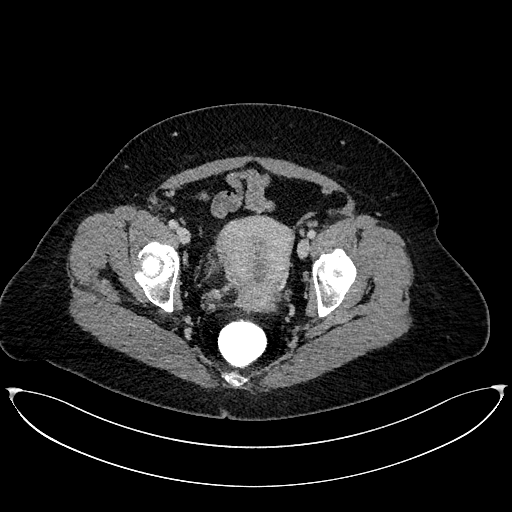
Picture 1: Axial slice of a contrast-enhanced CT (venous phase), soft-tissue window (W 350, L 50).
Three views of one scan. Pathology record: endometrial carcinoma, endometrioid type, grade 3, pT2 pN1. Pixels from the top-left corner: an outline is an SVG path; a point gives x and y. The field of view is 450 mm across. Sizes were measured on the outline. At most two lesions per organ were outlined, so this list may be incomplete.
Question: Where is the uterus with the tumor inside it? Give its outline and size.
Answer: Outline M265 216L286 225L294 235L289 270L276 294V308L272 311H255L237 307V289L228 281L218 256L219 234L227 223L237 219Z, 8.7 × 6.9 cm, about 90 HU.
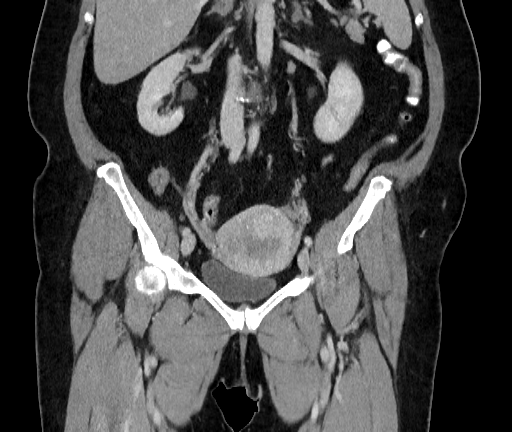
Picture 2: Coronal reformat of a contrast-enhanced CT (venous phase), soft-tissue window (W 350, L 50).
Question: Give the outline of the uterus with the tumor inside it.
Answer: Outline M253 205H269L281 210L298 239L288 265L269 276L242 274L213 255L219 240L215 235L227 220Z, 7.7 × 6.4 cm, about 90 HU.
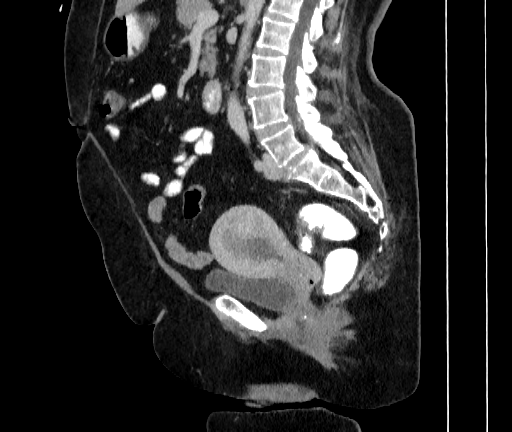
Picture 3: Contrast-enhanced CT (venous phase), sagittal reformat, soft-tissue window (W 350, L 50).
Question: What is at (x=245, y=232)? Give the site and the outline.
Answer: Uterus with the tumor inside it, 10.6 cm in long axis, averaging 85 HU; outline M238 205H253L268 213L293 248L312 258L319 267L321 274L311 294L293 296V289L284 281L254 279L222 267L213 255L208 237L220 215Z.
In three dimensions the uterus with the tumor inside it is 8.7 × 6.9 × 8.1 cm (long axis, short axis, height), with a volume near 200 mL.